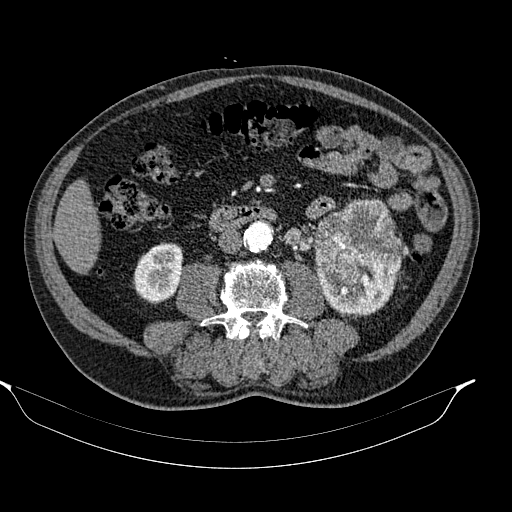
Axial slice of a contrast-enhanced CT (arterial phase), soft-tissue window (W 400, L 40).
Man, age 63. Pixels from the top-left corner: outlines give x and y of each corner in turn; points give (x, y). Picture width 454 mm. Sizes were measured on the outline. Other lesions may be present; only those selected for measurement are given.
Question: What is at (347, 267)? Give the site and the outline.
Answer: Mass in the left kidney, 8.3 × 7.7 cm, about 65 HU; <outline>358 200 379 200 386 205 393 219 402 246 401 256 393 263 372 265 354 285 339 284 319 266 315 249 317 227 326 216</outline>.
Tissue diagnosis of the mass in the left kidney: clear cell RCC.